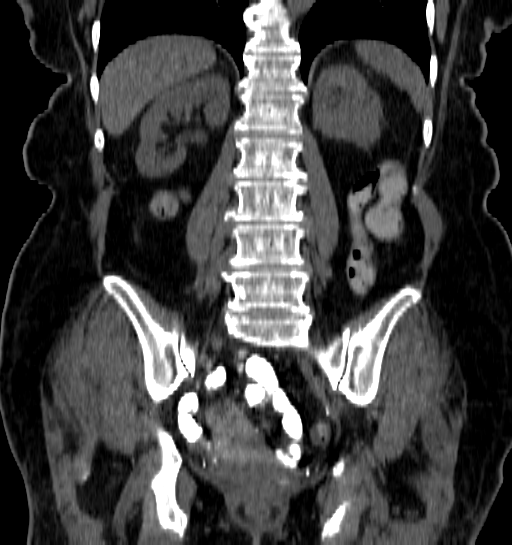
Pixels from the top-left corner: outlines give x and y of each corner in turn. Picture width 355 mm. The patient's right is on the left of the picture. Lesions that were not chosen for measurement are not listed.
[{"finding": "uterus with the tumor inside it", "details": "6.7 × 4.3 cm, averaging 70 HU", "outline": "<outline>229 398 259 429 275 459 275 465 282 470 248 470 238 475 216 474 219 460 210 456 215 447 211 439 211 429 205 421 206 412 210 409 212 403</outline>"}]
The tumor in the uterus proved to be endometrioid endometrial carcinoma.
Coronal reformat of a CT, soft-tissue window (W 450, L 110).